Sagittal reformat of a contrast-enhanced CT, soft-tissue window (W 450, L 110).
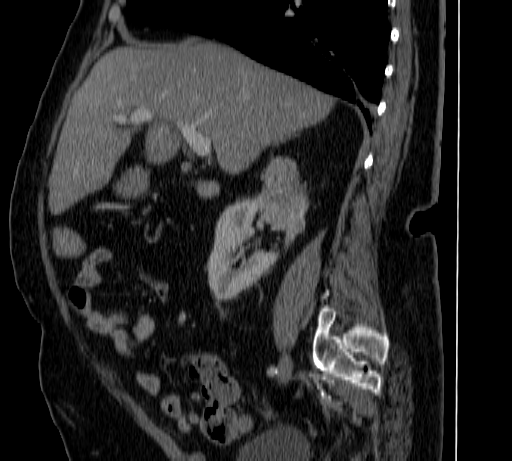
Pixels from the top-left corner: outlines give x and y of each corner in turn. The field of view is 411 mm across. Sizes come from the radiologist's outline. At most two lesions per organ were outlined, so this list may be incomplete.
[{"finding": "right renal mass", "details": "6.5 cm in long axis", "outline": "<outline>276 156 287 156 295 163 307 194 309 207 304 215 303 229 299 233 272 229 266 219 262 194 264 171</outline>"}]
Tissue diagnosis of the right renal mass: renal cell carcinoma of the clear cell type.